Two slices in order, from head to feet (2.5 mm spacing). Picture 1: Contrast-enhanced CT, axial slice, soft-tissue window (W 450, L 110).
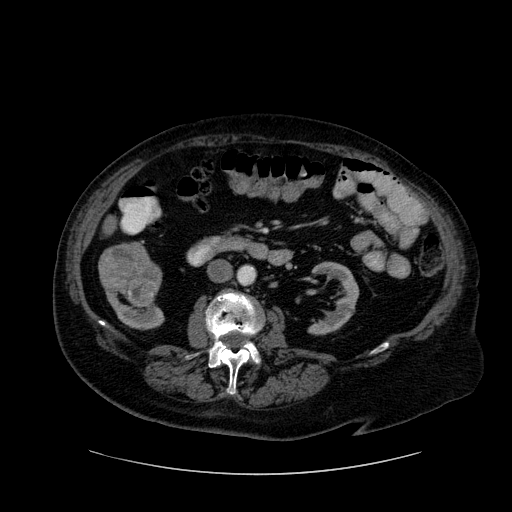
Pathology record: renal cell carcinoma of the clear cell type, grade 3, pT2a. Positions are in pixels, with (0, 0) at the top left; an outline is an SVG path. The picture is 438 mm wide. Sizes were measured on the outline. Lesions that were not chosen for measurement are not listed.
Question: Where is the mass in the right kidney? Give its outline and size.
Answer: Outline M124 243H138L160 267L161 281L150 305L135 306L120 293L102 285L98 264L101 253L107 248Z, 61 mm in long axis, mean 85 HU.
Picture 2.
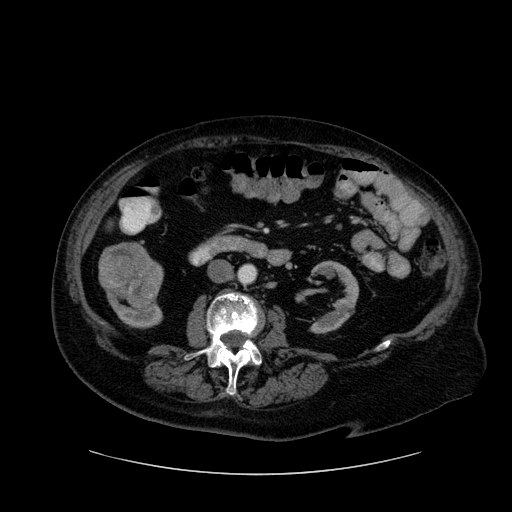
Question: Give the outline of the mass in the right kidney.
Answer: Outline M122 242H133L141 245L161 265L162 281L152 302L143 307H135L100 285L98 278V263L103 249Z, 62 mm in long axis, averaging 85 HU.